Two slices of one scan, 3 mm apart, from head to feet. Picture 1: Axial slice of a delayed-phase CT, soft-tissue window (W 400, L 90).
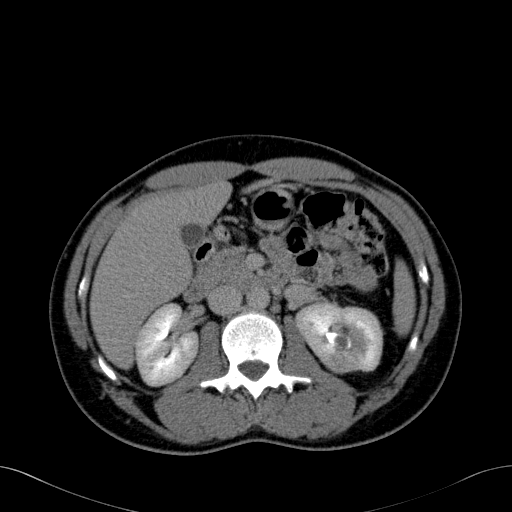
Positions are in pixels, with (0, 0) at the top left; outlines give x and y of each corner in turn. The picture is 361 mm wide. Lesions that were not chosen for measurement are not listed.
FINDINGS: Outer part of the mass in the left kidney: 39 mm in long axis; <outline>339 320 348 320 364 328 370 341 367 355 361 366 344 373 329 370 324 360 325 352 333 338 332 326 334 322</outline>.
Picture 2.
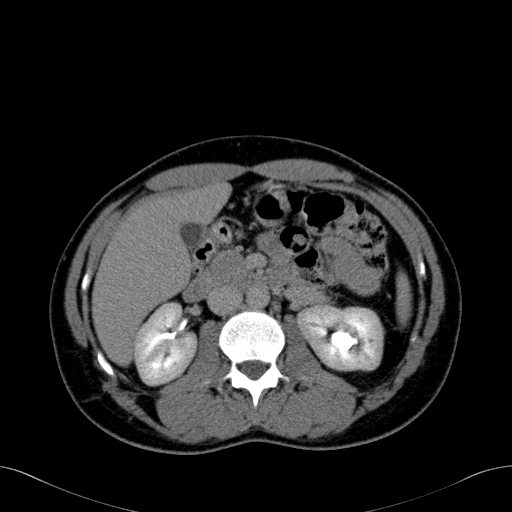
FINDINGS: The picture shows the outer part of the mass in the left kidney, 20 × 10 mm; <outline>352 328 357 328 364 342 363 351 354 355 349 355 346 352 352 344 352 340 349 330</outline>.